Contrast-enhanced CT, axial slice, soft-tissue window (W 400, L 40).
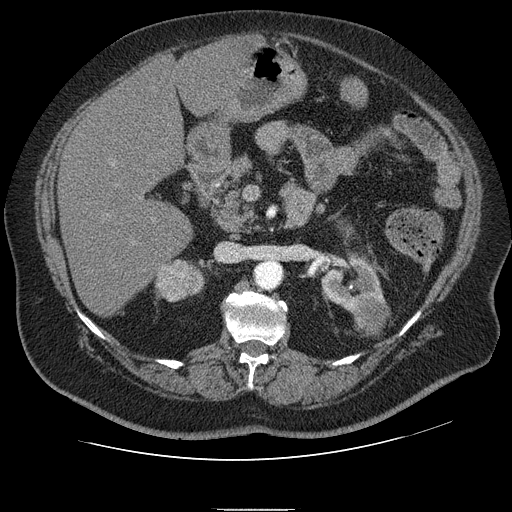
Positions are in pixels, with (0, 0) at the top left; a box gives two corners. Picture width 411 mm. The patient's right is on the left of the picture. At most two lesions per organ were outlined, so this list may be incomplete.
[{"finding": "mass in the right kidney", "details": "4.0 × 3.1 cm, mean 85 HU", "box": "x1=155 y1=260 x2=204 y2=302"}, {"finding": "mass in the left kidney", "details": "5.5 × 2.8 cm, about 50 HU", "box": "x1=354 y1=269 x2=388 y2=335"}]
The mass in the right kidney proved to be clear cell renal cell carcinoma.